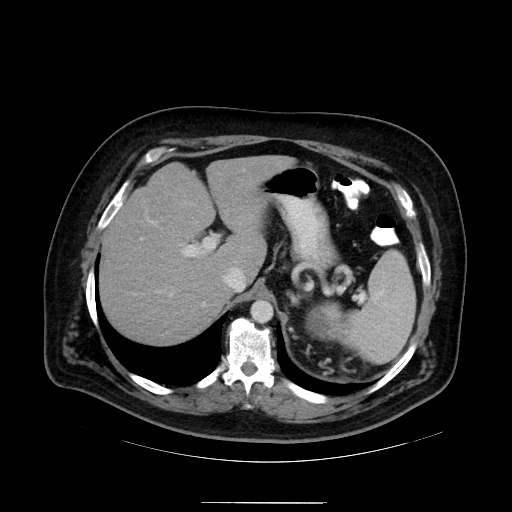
Picture 1: Axial slice of a contrast-enhanced CT, soft-tissue window (W 350, L 50).
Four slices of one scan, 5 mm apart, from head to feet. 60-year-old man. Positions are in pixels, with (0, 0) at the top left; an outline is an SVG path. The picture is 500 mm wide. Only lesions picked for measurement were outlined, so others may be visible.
Selected for measurement:
- Outer part of the mass in the left kidney: 41 × 37 mm; outline M333 302L339 306L341 312L340 326L336 336L329 340H322L309 335L306 327V315L308 310L313 306L320 303Z
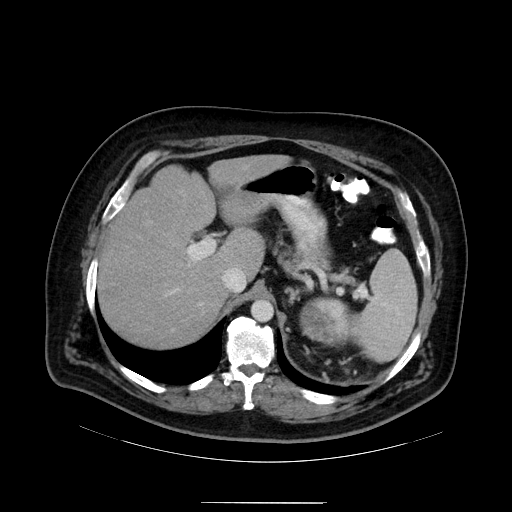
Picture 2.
- Outer part of the mass in the left kidney: 56 × 45 mm; outline M319 297L332 298L343 302L356 319L352 335L346 340L332 343L320 342L307 337L300 324L303 306L309 300Z
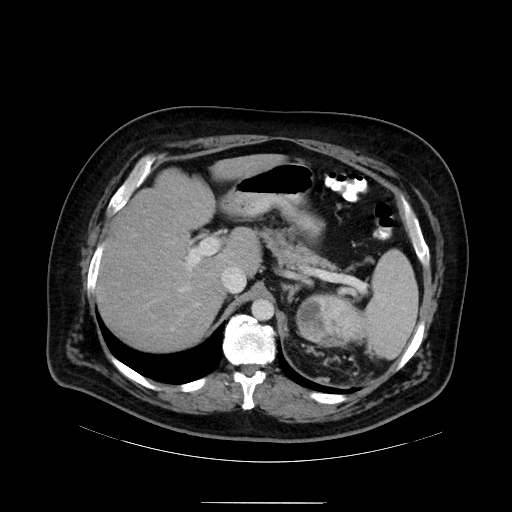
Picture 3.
- Edge of the mass in the left kidney: 70 × 51 mm; outline M311 295L342 297L363 313L365 332L359 339L341 345H322L301 333L297 322V311L303 300Z
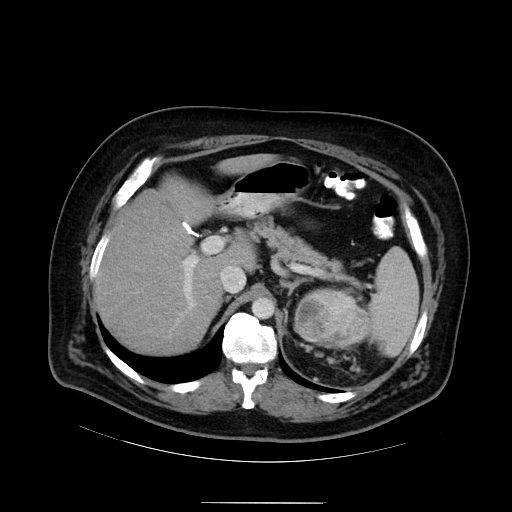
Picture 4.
- Mass in the left kidney: 76 × 56 mm; outline M329 289L344 294L364 311L370 325L369 334L362 341L341 349L314 343L298 335L294 329V315L298 303L304 295L314 290Z
The mass in the left kidney proved to be renal cell carcinoma of the clear cell type.